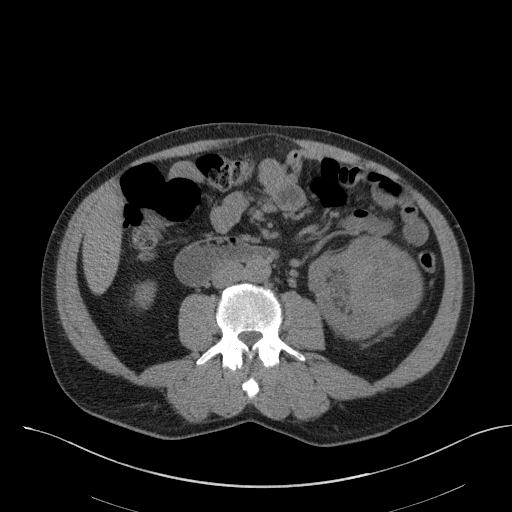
CT without IV contrast, axial slice, soft-tissue window.
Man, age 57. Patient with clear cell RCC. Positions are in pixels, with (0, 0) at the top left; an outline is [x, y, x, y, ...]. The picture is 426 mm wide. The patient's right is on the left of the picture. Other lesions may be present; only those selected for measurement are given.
- Left renal mass: 7.7 cm in long axis; outline [360, 237, 377, 237, 393, 243, 412, 259, 420, 275, 422, 296, 420, 303, 412, 311, 389, 323, 381, 323, 366, 315, 352, 302, 349, 278, 342, 257, 346, 247]